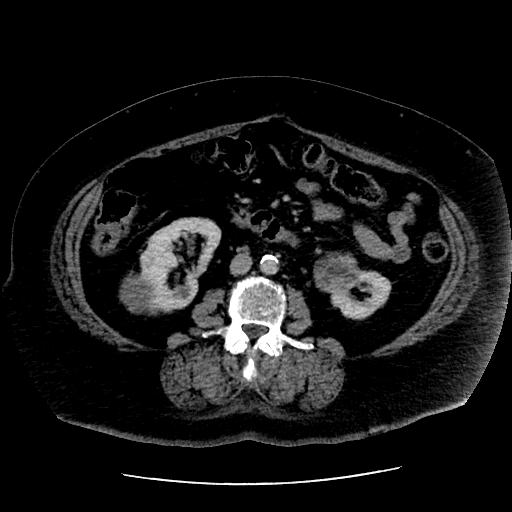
Picture 1: Contrast-enhanced CT, axial slice, soft-tissue window (W 300, L 70).
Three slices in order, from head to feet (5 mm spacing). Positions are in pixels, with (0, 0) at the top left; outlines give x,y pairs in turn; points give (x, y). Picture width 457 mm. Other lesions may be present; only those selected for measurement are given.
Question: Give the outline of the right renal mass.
Answer: Outline (132,272,138,273,149,281,152,287,151,301,144,312,139,314,133,313,127,310,122,303,119,294,122,280,128,273), 39 × 30 mm, averaging 35 HU.
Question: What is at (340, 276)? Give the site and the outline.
Answer: Mass in the left kidney, 44 × 39 mm, averaging 40 HU; outline (331,251,344,251,351,253,357,260,359,267,359,274,354,284,348,289,338,292,327,292,319,289,313,277,313,267,315,261,322,255).
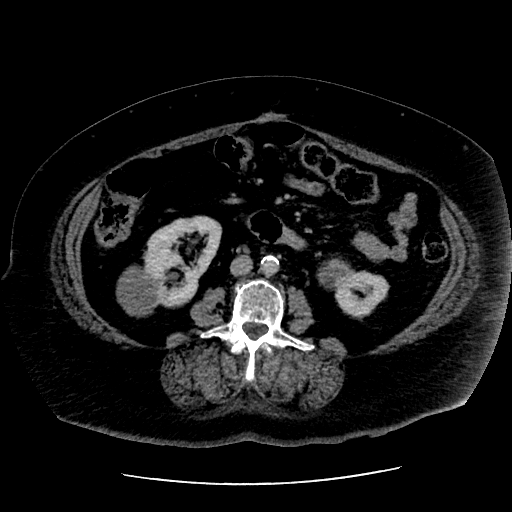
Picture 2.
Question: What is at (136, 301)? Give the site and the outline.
Answer: Right renal mass, 49 × 39 mm, mean 40 HU; outline (133,264,139,265,151,273,156,281,158,289,157,299,153,310,149,315,143,317,136,317,128,314,120,305,116,296,116,285,120,275,124,269).
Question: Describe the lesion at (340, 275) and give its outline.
Answer: Mass in the left kidney, 32 × 27 mm, averaging 40 HU; outline (329,258,343,258,349,262,351,269,348,281,335,288,325,287,320,284,316,274,319,264).
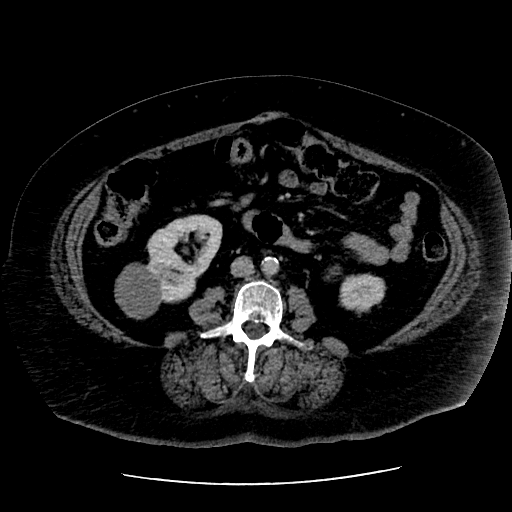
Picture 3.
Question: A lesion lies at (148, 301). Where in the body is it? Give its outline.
Answer: Right renal mass, 51 × 41 mm, about 40 HU; outline (134,262,149,267,155,275,160,289,160,301,157,309,144,318,128,315,115,298,115,284,125,265).
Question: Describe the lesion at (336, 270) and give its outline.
Answer: Edge of the mass in the left kidney, 20 × 16 mm; outline (331,264,338,264,342,269,342,275,340,279,334,282,324,281,322,275,324,268).
The mass in the left kidney proved to be renal cell carcinoma of the clear cell type.